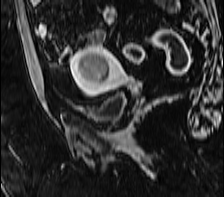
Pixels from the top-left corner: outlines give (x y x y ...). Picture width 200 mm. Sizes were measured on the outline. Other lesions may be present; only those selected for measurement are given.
The picture shows the uterus with the tumor inside it, 5.5 × 4.8 cm; outline (91 43 101 43 115 56 128 79 113 89 96 95 85 95 72 77 70 59 79 49).
Pathology of the tumor in the uterus: endometrioid endometrial carcinoma.
Sagittal reformat of a fat-suppressed T1-weighted MRI.